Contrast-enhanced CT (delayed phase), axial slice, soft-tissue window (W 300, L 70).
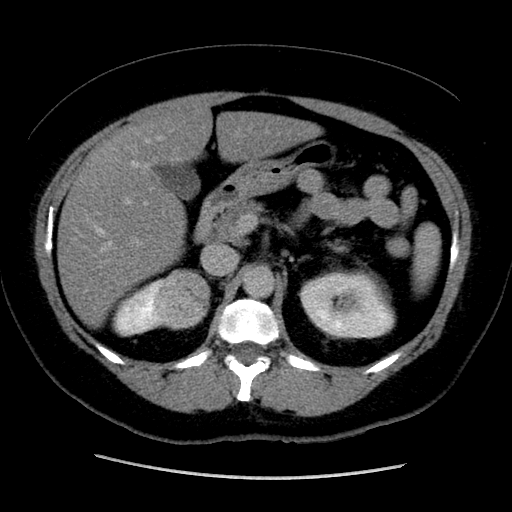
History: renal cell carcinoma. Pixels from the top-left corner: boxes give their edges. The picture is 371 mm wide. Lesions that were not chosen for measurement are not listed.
Right renal mass: 44 mm in long axis, averaging 90 HU; box (left=155, top=269, right=209, bottom=328).